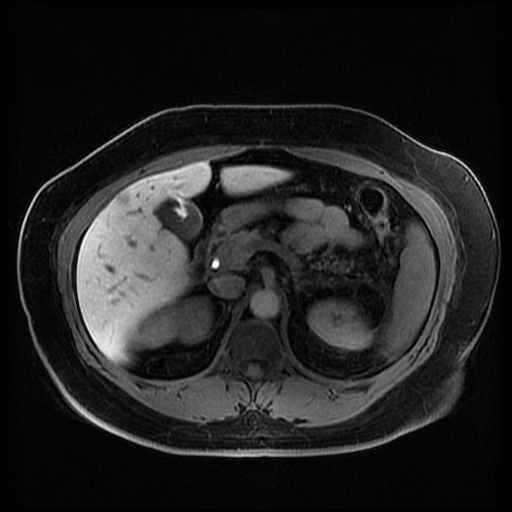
Picture 1: Post-contrast fat-suppressed T1-weighted MRI, axial slice.
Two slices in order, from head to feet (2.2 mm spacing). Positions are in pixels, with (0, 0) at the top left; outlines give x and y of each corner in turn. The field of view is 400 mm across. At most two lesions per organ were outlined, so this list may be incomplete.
[{"finding": "right renal mass", "details": "42 × 36 mm", "outline": "<outline>194 294 203 295 212 301 215 309 213 330 204 341 195 345 185 345 178 342 171 332 172 311 185 297</outline>"}]
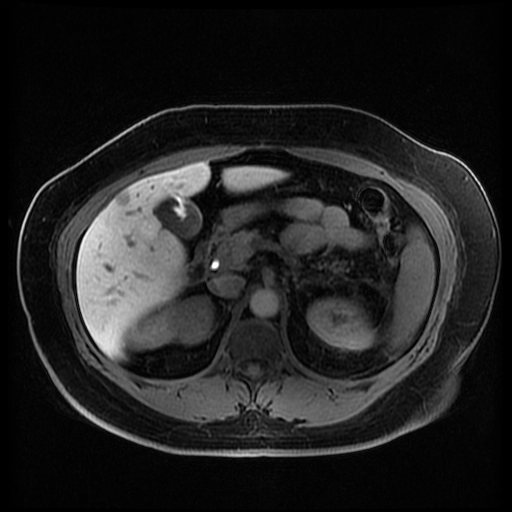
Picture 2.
[{"finding": "edge of the hepatic lesion", "details": "13 × 12 mm", "outline": "<outline>145 220 153 221 156 224 156 231 151 235 145 234 142 230 142 223</outline>"}, {"finding": "right renal mass", "details": "42 × 37 mm", "outline": "<outline>197 294 205 296 212 302 215 309 215 325 205 342 195 346 187 346 172 337 169 328 169 315 180 299 188 295</outline>"}]